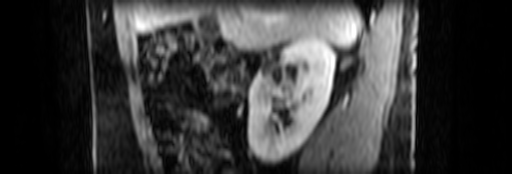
TECHNIQUE: Post-contrast fat-suppressed T1-weighted MRI, sagittal reformat.
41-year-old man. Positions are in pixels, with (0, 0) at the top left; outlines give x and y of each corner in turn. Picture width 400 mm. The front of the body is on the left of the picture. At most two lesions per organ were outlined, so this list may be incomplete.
FINDINGS: A right renal mass is seen (44 × 36 mm); <outline>268 51 282 51 301 61 307 72 307 82 299 90 296 99 281 99 266 91 258 75 263 54</outline>.
IMPRESSION: The right renal mass proved to be clear cell RCC.